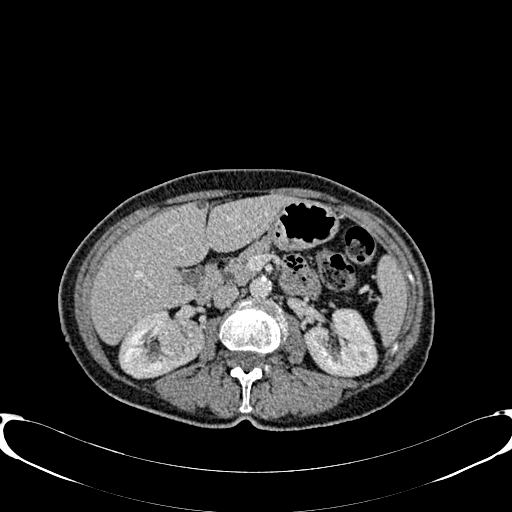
TECHNIQUE: Contrast-enhanced CT (venous phase), axial slice, soft-tissue window (W 350, L 50).
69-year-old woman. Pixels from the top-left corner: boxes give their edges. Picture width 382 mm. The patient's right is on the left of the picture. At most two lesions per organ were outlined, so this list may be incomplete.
FINDINGS: A tumor in the right kidney is seen (3.5 cm in long axis, mean 100 HU); box (left=158, top=318, right=204, bottom=359).
IMPRESSION: Tissue diagnosis of the tumor in the right kidney: renal cell carcinoma of the clear cell type.